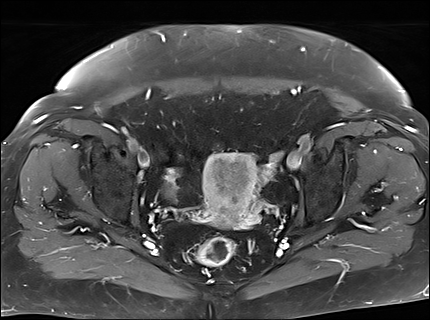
Picture 1: Post-contrast fat-suppressed T1-weighted MRI, axial slice.
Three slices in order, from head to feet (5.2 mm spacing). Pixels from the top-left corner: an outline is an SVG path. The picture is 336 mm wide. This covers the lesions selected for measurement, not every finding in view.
[{"finding": "tumor in the uterus", "details": "39 × 31 mm", "outline": "M217 159L242 161L246 164L247 184L237 204H226L214 189L211 167L213 161Z"}]
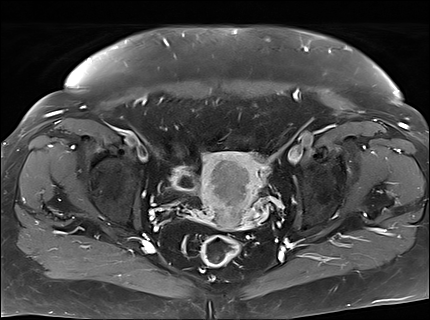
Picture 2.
[{"finding": "tumor in the uterus", "details": "39 × 32 mm", "outline": "M222 159L235 161L244 166L248 171L249 183L246 196L242 203L236 206H227L214 196L211 187V175L214 165Z"}]
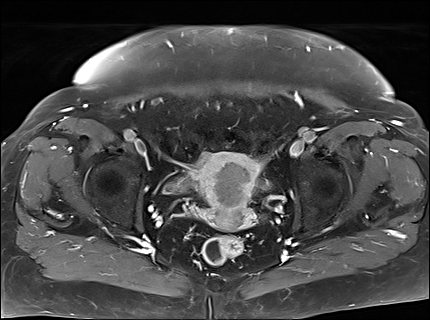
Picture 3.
[{"finding": "tumor in the uterus", "details": "36 × 28 mm", "outline": "M229 162L245 166L250 175L248 182L242 186L241 200L235 207L221 206L217 203L213 194V179L215 173L221 165Z"}]
Tissue diagnosis of the tumor in the uterus: endometrial carcinoma, endometrioid type.